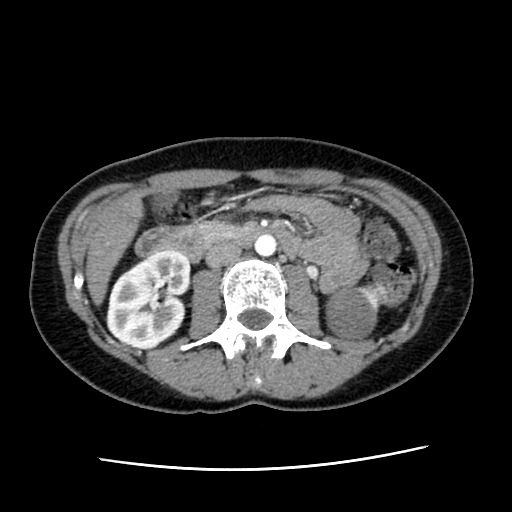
Picture 1: Axial slice of a contrast-enhanced CT, soft-tissue window.
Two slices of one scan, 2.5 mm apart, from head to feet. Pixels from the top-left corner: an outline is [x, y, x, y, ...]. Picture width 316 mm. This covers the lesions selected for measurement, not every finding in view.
FINDINGS: The picture shows a tumor in the left kidney, 34 × 32 mm; outline [341, 288, 356, 289, 364, 293, 374, 306, 376, 317, 373, 328, 368, 335, 361, 338, 346, 338, 330, 331, 327, 325, 326, 306, 328, 298, 333, 292].
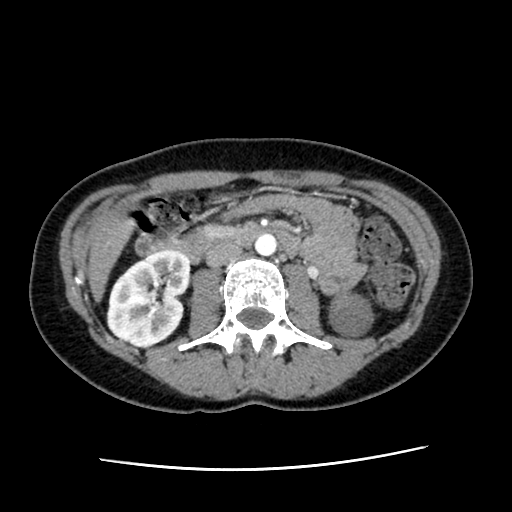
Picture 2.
FINDINGS: The picture shows a tumor in the left kidney, 30 × 28 mm; outline [342, 292, 352, 292, 362, 296, 371, 307, 371, 325, 365, 334, 353, 337, 342, 335, 332, 330, 329, 323, 328, 314, 330, 303, 335, 295].
IMPRESSION: The tumor in the left kidney proved to be clear cell RCC.